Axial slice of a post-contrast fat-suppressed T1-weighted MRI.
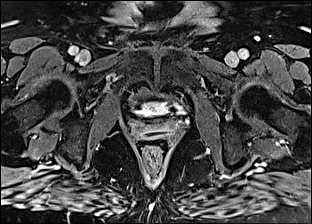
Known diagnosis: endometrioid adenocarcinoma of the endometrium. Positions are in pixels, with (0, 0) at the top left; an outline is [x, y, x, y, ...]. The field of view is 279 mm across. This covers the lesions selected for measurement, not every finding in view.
[{"finding": "outer part of the uterus", "details": "4.2 × 1.7 cm", "outline": "[133, 120, 138, 120, 148, 126, 163, 124, 172, 127, 175, 131, 175, 135, 155, 139, 136, 139, 131, 133, 130, 126]"}]